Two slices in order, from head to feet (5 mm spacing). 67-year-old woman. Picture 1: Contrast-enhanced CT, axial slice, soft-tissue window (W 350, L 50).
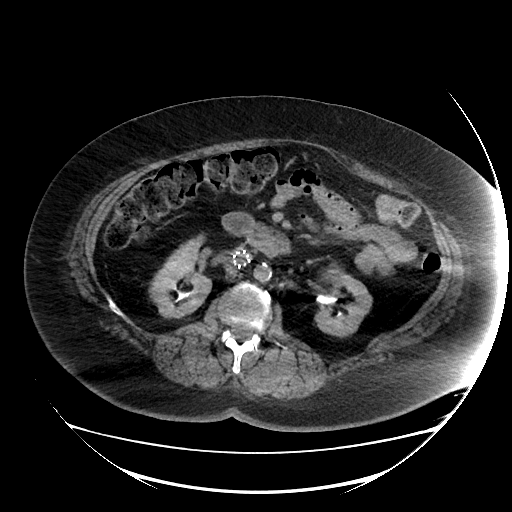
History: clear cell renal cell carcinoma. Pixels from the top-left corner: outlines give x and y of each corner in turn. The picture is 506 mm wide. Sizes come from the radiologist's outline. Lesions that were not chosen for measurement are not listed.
[{"finding": "edge of the left renal mass", "details": "2.8 × 2.5 cm", "outline": "<outline>331 263 341 265 343 271 341 286 334 287 318 282 318 271</outline>"}]
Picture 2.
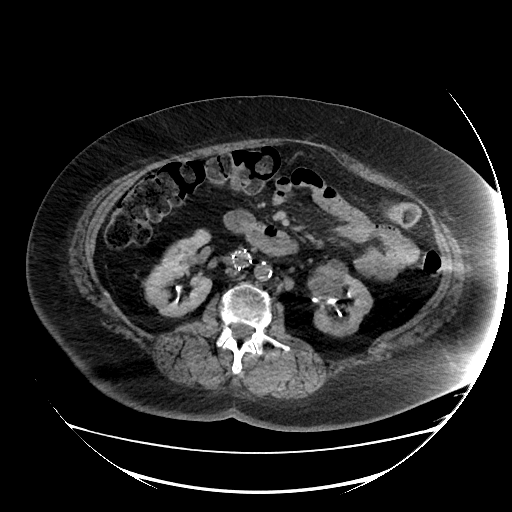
[{"finding": "left renal mass", "details": "4.5 × 3.4 cm", "outline": "<outline>333 259 344 262 346 265 347 273 340 293 333 297 321 297 310 292 308 286 308 279 315 268</outline>"}]